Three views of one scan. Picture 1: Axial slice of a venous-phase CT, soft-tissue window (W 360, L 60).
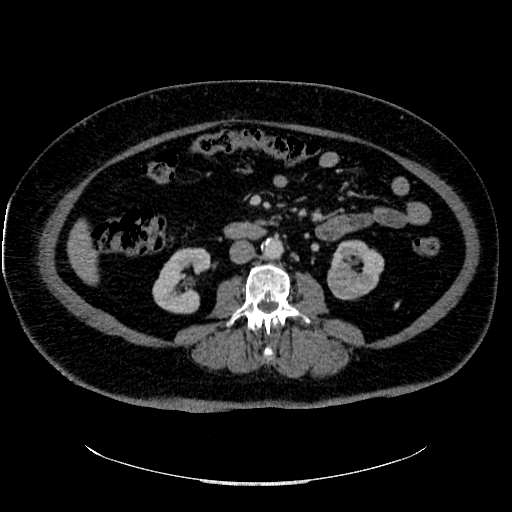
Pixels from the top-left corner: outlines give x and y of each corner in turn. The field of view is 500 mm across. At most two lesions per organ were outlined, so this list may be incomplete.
- Mass in the left kidney: 39 × 30 mm, about 65 HU; <outline>336 266 344 266 354 270 360 277 362 282 362 289 359 295 352 299 346 299 334 295 327 282 328 270</outline>
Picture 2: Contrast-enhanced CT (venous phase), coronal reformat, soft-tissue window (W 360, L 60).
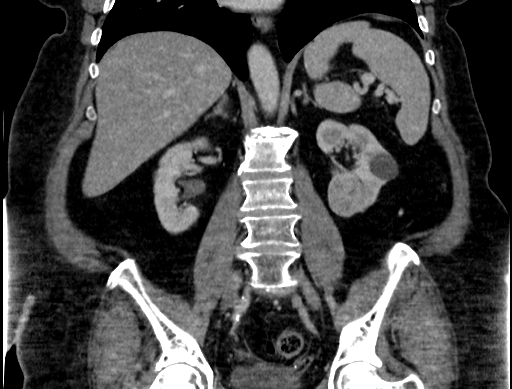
- Mass in the left kidney: 43 × 33 mm, averaging 65 HU; <outline>340 174 352 175 358 179 362 196 359 198 358 210 346 217 335 214 331 209 328 199 329 184</outline>
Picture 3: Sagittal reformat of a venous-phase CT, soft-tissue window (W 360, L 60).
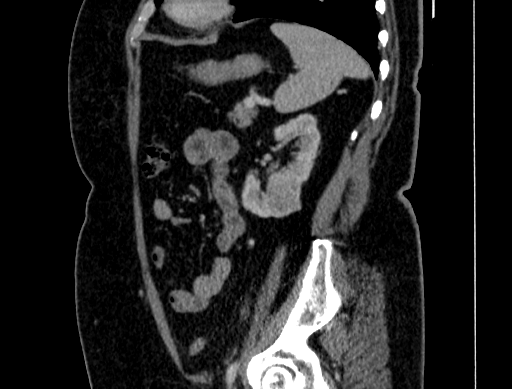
- Mass in the left kidney: 48 × 36 mm, mean 65 HU; <outline>294 173 300 182 299 209 281 218 275 218 266 213 263 202 267 183 281 174</outline>
Over the whole scan the mass in the left kidney measures 39 × 30 × 45 mm (long axis, short axis, height), about 29 mL. Its size fits the recorded stage, pT1b.
Tissue diagnosis of the mass in the left kidney: clear cell renal cell carcinoma.